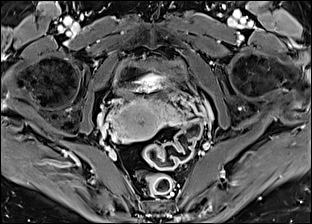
Picture 1: Post-contrast fat-suppressed T1-weighted MRI, oblique axial slice.
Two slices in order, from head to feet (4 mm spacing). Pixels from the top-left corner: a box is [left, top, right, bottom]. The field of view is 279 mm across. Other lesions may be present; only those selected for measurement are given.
- Tumor-bearing uterus: 42 × 36 mm; box [116, 101, 161, 141]
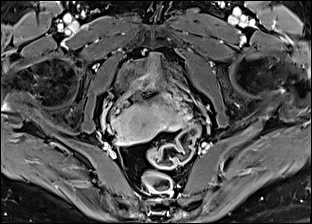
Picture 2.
- Uterus: 36 mm in long axis; box [122, 105, 159, 139]
The tumor in the uterus proved to be endometrial carcinoma, endometrioid type.